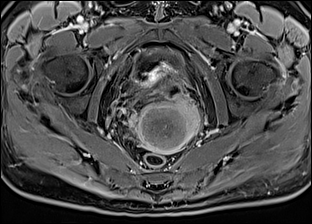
Post-contrast fat-suppressed T1-weighted MRI, oblique axial slice.
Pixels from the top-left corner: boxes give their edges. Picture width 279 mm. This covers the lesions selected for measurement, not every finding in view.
[{"finding": "tumor-bearing uterus", "details": "54 mm in long axis", "box": "(left=137, top=102, right=195, bottom=154)"}]
Tissue diagnosis of the tumor in the uterus: endometrioid endometrial carcinoma.